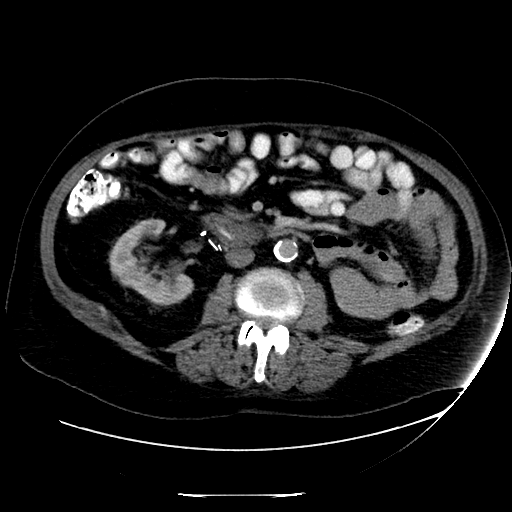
Picture 1: Contrast-enhanced CT, axial slice, soft-tissue window (W 300, L 70).
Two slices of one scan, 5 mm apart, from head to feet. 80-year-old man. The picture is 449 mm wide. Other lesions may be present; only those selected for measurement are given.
FINDINGS: The picture shows a mass in the right kidney, 22 × 18 mm, mean 90 HU.
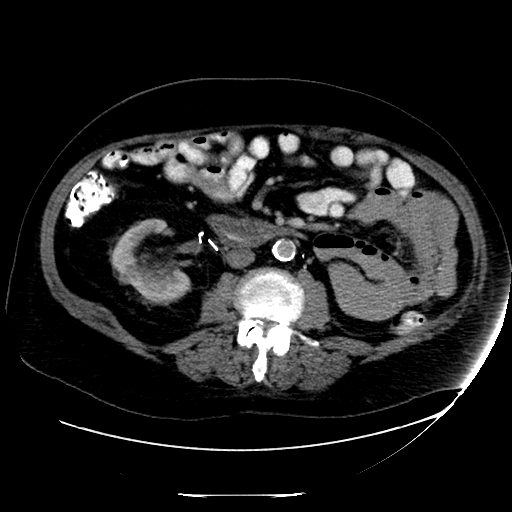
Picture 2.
FINDINGS: Mass in the right kidney: 28 mm in long axis, mean 80 HU.